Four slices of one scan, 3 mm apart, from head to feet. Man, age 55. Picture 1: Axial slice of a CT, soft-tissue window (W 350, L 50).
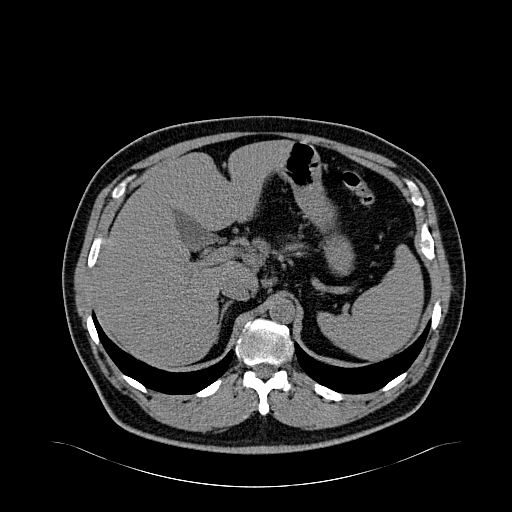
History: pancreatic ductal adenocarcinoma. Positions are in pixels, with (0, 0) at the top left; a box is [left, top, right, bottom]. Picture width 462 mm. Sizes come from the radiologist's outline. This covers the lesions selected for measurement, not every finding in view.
- Lymph node: 3.1 × 1.9 cm; box [242, 237, 268, 265]
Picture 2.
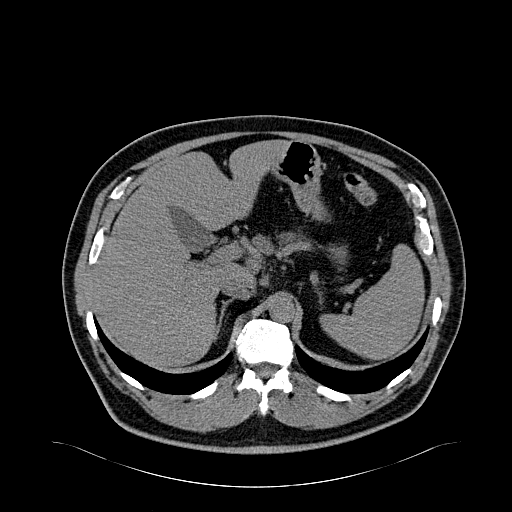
- Lymph node: 1.6 cm in short axis; box [248, 236, 269, 258]
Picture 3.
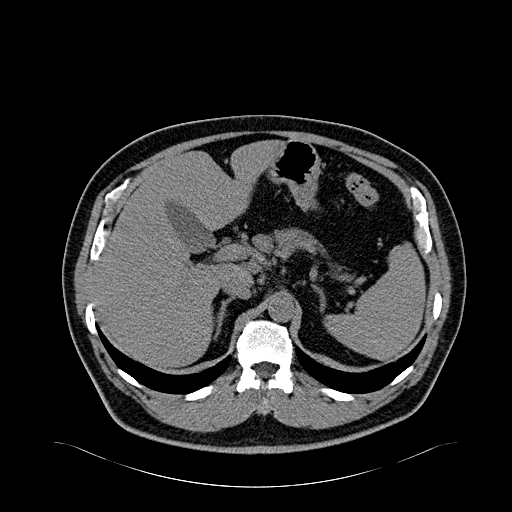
- Lymph node: 1.3 cm in short axis; box [252, 234, 270, 251]
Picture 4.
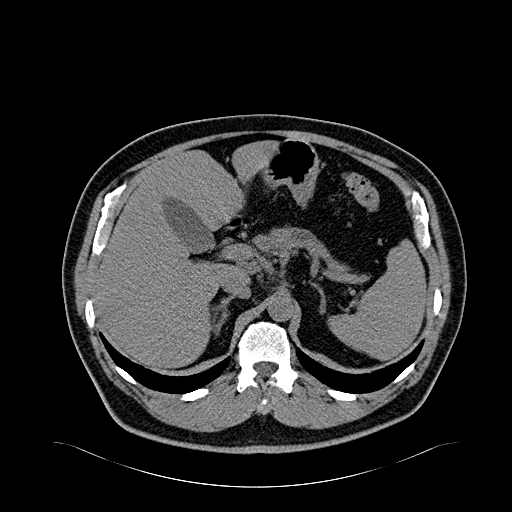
- Outer part of the lymph node: 1.6 × 1.4 cm; box [253, 236, 270, 251]